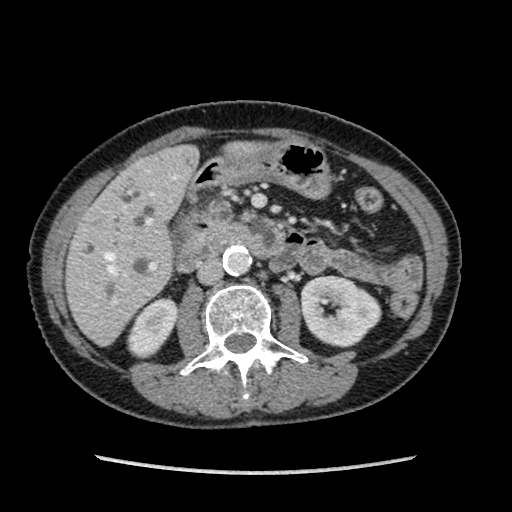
Picture 1: Axial slice of a CT, soft-tissue window (W 400, L 50).
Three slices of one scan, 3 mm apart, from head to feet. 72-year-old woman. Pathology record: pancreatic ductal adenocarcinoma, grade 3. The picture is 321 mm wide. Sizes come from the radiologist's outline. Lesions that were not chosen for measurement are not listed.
- Mass in the pancreas: 2.1 cm in long axis, averaging 20 HU
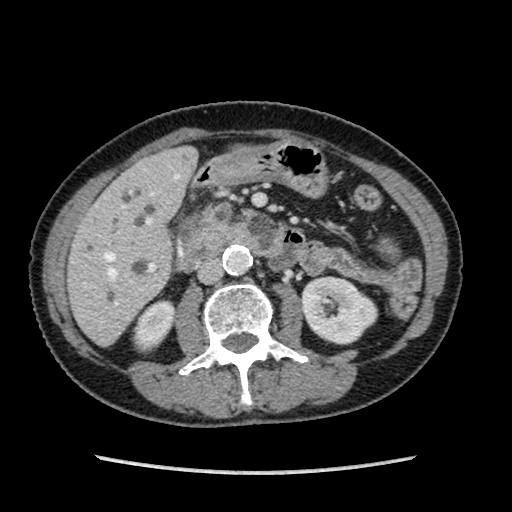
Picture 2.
- Mass in the pancreas: 2.2 × 1.7 cm, about 20 HU
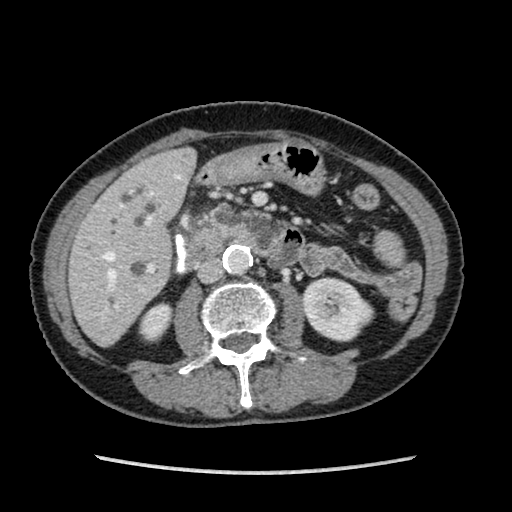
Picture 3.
- Mass in the pancreas: 2.6 × 2.0 cm, about 20 HU